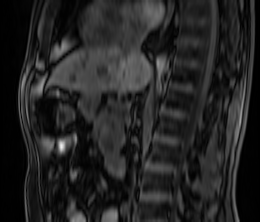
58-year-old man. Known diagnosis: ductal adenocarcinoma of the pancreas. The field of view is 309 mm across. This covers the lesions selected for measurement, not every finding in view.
Selected for measurement:
- Pancreatic head mass: 2.5 × 2.1 cm
Sagittal reformat of a fat-suppressed T1-weighted MRI.